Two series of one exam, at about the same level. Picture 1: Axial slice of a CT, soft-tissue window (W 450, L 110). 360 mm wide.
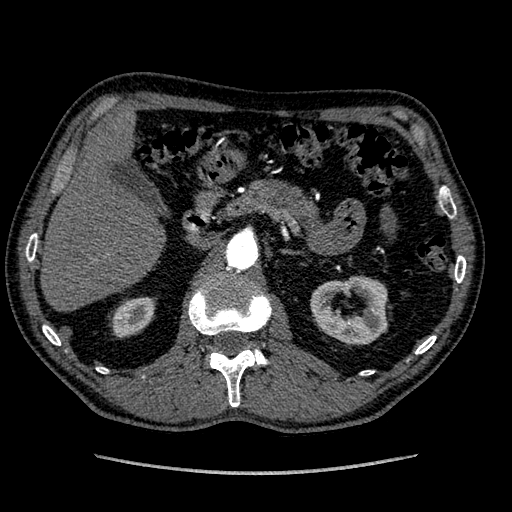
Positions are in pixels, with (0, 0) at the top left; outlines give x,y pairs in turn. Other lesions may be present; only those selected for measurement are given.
The outlined region in the pancreas is seen (40 mm in long axis, averaging 55 HU); outline (277,180,299,189,307,201,305,216,297,219,287,211,266,202,258,191,259,184,262,181).
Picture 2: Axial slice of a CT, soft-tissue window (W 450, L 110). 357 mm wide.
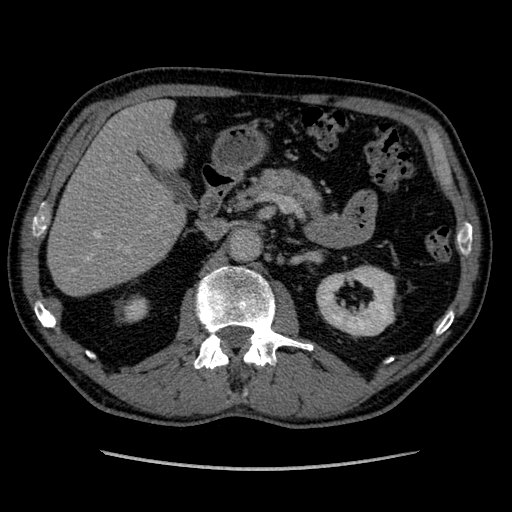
Outlined region in the pancreas: 45 × 18 mm, mean 80 HU; outline (285,169,306,177,321,194,321,216,314,218,301,201,278,189,272,180,272,172).
Mean attenuation of the outlined region in the pancreas: 55 HU on picture 1 and 80 HU on picture 2.